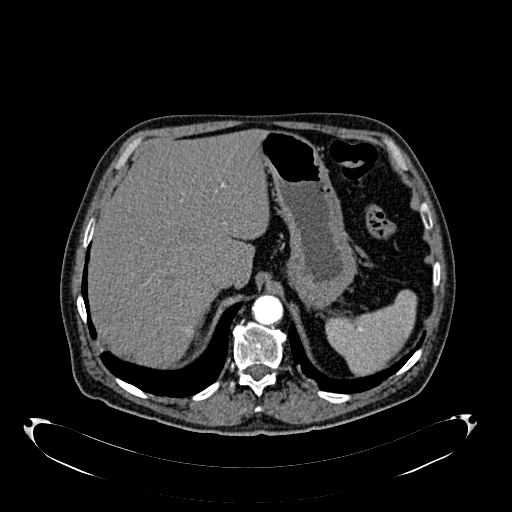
Arterial-phase CT, axial slice, soft-tissue window (W 350, L 50), mean of 3 thin slices.
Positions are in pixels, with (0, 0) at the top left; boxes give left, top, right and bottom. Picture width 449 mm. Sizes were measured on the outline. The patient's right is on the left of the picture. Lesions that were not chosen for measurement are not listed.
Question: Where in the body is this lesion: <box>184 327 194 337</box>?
Answer: Outer part of the tumor in the right kidney, 10 × 9 mm.